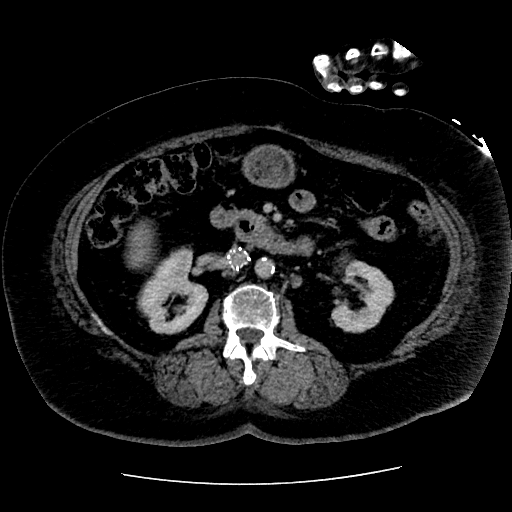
Picture 1: Axial slice of a contrast-enhanced CT, soft-tissue window (W 300, L 70).
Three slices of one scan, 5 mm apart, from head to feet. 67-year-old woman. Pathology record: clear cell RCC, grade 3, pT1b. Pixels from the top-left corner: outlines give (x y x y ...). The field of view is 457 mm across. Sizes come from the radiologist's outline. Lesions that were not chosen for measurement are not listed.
FINDINGS: Outer part of the left renal mass: 2.6 × 1.2 cm; outline (343 249 349 249 352 253 351 258 340 273 333 273 333 261 335 255).
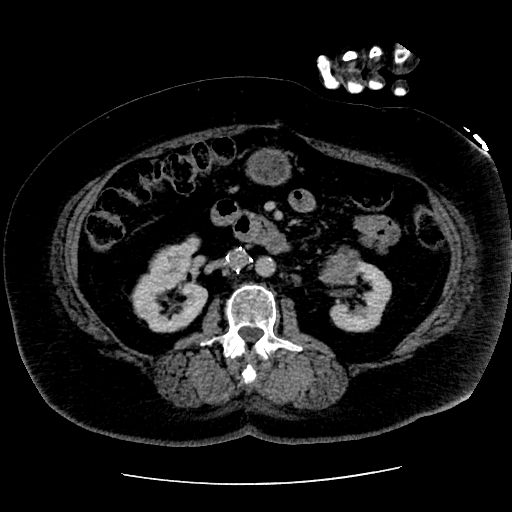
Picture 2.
FINDINGS: A left renal mass is seen (4.3 cm in long axis, averaging 45 HU); outline (348 245 359 251 360 255 359 264 354 277 349 281 344 283 334 284 327 283 320 279 319 274 322 267 340 246).
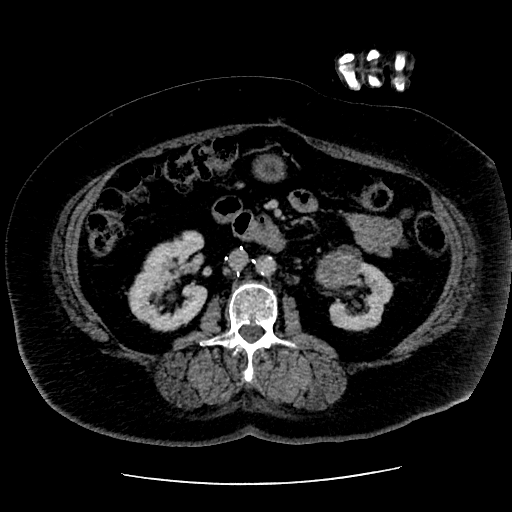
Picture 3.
FINDINGS: A left renal mass is seen (4.8 × 3.4 cm, averaging 50 HU); outline (343 244 349 245 361 252 361 260 358 273 348 285 340 288 331 288 321 286 316 282 315 271 318 262 338 246).